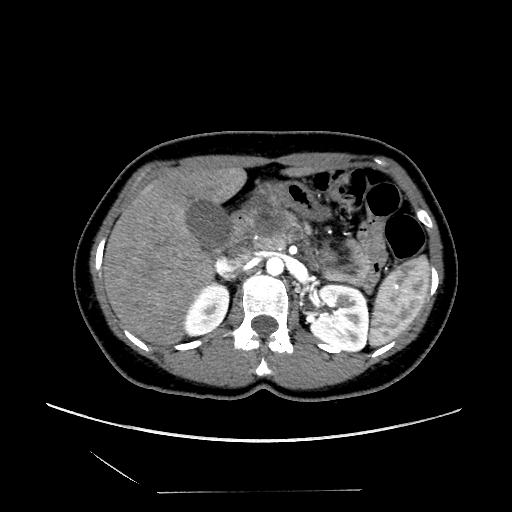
Picture 1: Axial slice of a contrast-enhanced CT (arterial phase), soft-tissue window (W 300, L 70).
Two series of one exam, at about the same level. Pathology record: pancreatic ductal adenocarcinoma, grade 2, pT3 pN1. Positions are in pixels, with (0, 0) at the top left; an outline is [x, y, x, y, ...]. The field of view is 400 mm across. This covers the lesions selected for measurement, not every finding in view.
- Pancreatic head mass: 27 × 26 mm, averaging 45 HU; outline [267, 206, 280, 209, 283, 212, 286, 221, 284, 231, 280, 235, 272, 238, 263, 238, 258, 235, 254, 230, 252, 223, 252, 218, 256, 210]
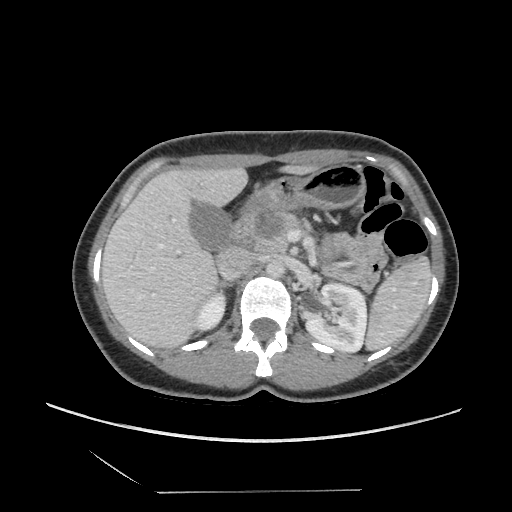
Picture 2: Axial slice of a contrast-enhanced CT (venous phase), soft-tissue window (W 400, L 40).
- Pancreatic head mass: 29 × 28 mm, averaging 50 HU; outline [265, 207, 275, 207, 283, 211, 286, 218, 286, 229, 283, 236, 276, 239, 267, 240, 258, 237, 254, 234, 252, 229, 251, 220, 254, 213, 258, 209]
The pancreatic head mass measures 45 HU on picture 1 (arterial phase) and 50 HU on picture 2 (venous phase).